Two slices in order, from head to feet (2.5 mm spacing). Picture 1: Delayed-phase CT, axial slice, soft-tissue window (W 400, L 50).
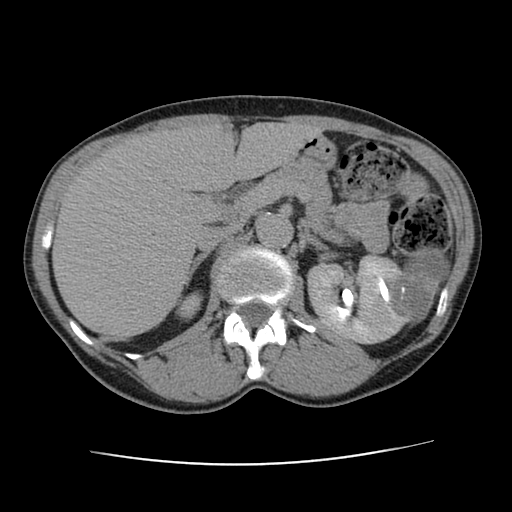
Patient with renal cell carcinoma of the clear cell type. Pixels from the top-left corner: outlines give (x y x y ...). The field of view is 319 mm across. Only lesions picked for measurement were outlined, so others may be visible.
- Tumor in the left kidney: 48 mm in long axis, mean 40 HU; outline (429 252 441 254 448 261 449 272 438 285 425 317 411 321 397 316 388 301 390 281 401 273 413 257)
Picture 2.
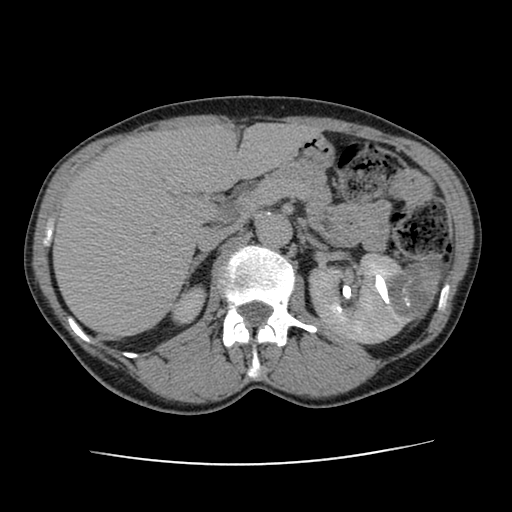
- Tumor in the left kidney: 43 × 32 mm, averaging 45 HU; outline (416 262 439 262 441 275 428 308 420 316 412 319 398 317 389 303 386 287 387 277)